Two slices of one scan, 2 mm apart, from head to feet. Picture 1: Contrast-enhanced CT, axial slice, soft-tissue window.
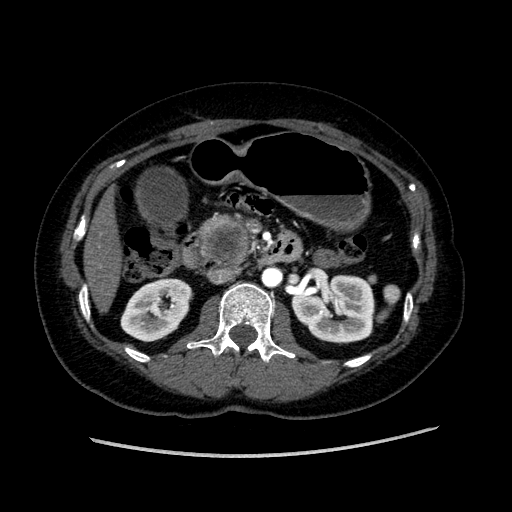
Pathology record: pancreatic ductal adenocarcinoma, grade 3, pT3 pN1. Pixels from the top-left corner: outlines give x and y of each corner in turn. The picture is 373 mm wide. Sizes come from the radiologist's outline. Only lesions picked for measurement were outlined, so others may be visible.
FINDINGS: A mass in the head of the pancreas is seen (27 × 24 mm); <outline>231 225 242 233 242 242 239 251 232 258 217 258 210 250 209 239 212 232 220 226</outline>.
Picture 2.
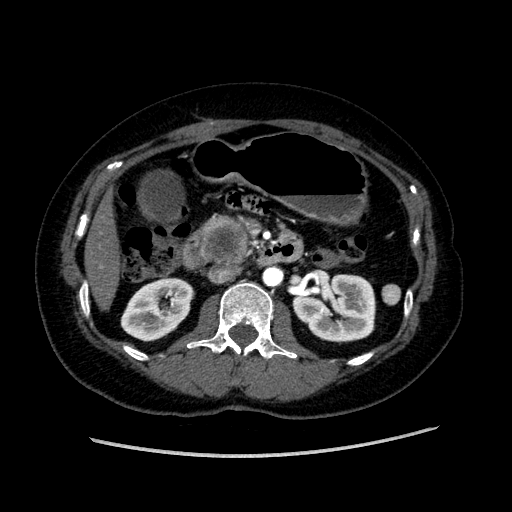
FINDINGS: A mass in the head of the pancreas is seen (29 × 24 mm); <outline>227 224 237 228 239 234 239 242 235 255 223 257 206 253 205 242 212 229</outline>.